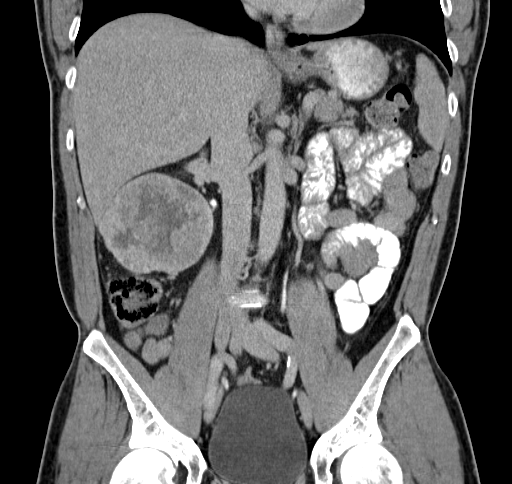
Delayed-phase CT, coronal reformat, soft-tissue window (W 350, L 50).
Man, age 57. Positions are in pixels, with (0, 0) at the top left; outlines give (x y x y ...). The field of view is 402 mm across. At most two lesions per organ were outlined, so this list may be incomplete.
- Mass in the right kidney: 8.6 × 7.5 cm; outline (146 173 158 173 187 183 202 195 211 211 212 219 206 226 208 234 203 243 202 254 194 263 177 272 167 272 141 264 127 255 126 242 116 235 117 229 108 221 104 213 123 185)
Tissue diagnosis of the mass in the right kidney: renal cell carcinoma of the clear cell type.